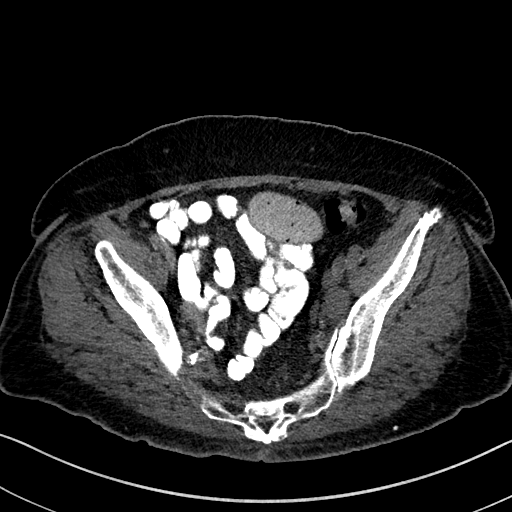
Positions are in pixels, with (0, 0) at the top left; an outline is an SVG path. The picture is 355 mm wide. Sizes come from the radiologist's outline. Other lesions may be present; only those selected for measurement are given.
The picture shows a left iliac lymph node, 19 mm in short axis; outline M332 288H342L347 291L348 295L347 311L342 319L337 320L327 317L322 313L321 310L323 295L325 291Z.
Axial slice of a CT, soft-tissue window.